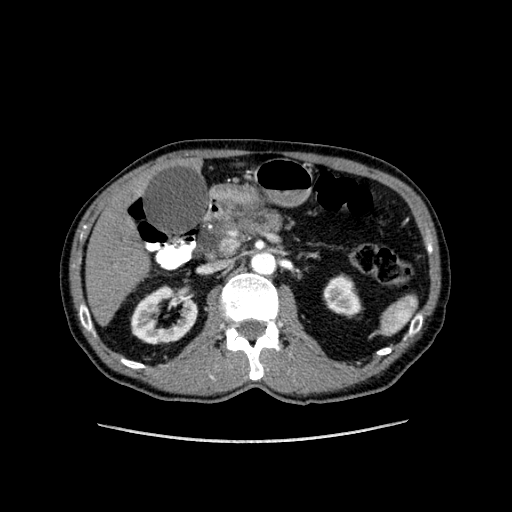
Picture 1: Arterial-phase CT, axial slice, soft-tissue window (W 350, L 50). 409 mm wide.
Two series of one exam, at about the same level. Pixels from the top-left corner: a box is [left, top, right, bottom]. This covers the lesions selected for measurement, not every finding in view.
[{"finding": "pancreatic mass", "details": "3.6 × 2.2 cm, averaging 35 HU", "box": "[222, 200, 266, 226]"}]
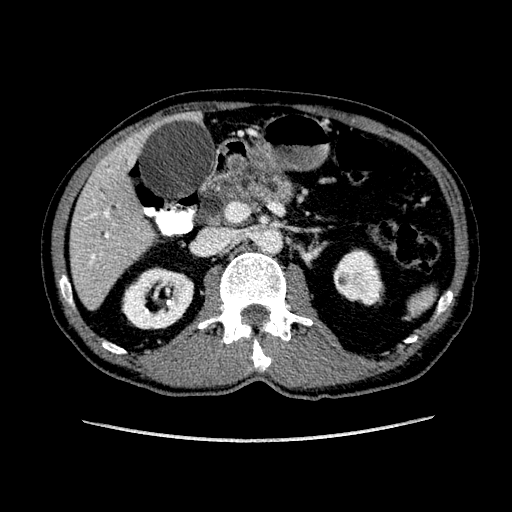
Picture 2: Contrast-enhanced CT (venous phase), axial slice, soft-tissue window (W 300, L 70). 364 mm wide.
[{"finding": "pancreatic mass", "details": "3.3 cm in long axis, mean 40 HU", "box": "[231, 159, 276, 187]"}]
The pancreatic mass measures 35 HU on picture 1 (arterial phase) and 40 HU on picture 2 (venous phase).